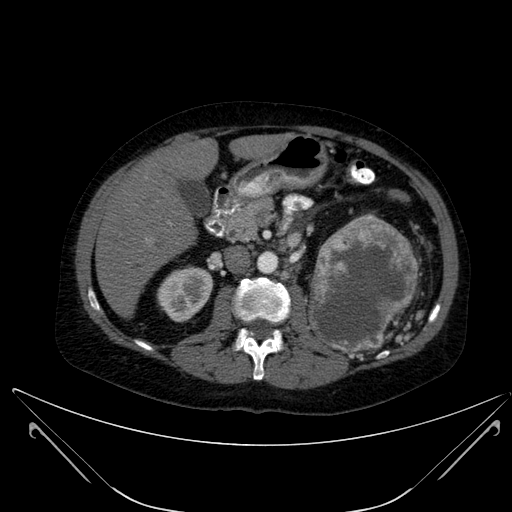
Contrast-enhanced CT, axial slice, soft-tissue window, mean of 3 thin slices.
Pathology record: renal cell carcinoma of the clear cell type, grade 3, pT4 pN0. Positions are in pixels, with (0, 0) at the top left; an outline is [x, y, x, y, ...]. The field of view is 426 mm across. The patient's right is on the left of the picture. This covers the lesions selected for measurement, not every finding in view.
A mass in the left kidney is seen (11.4 cm in long axis); outline [377, 220, 397, 230, 409, 243, 416, 264, 415, 285, 409, 301, 391, 317, 379, 345, 344, 352, 323, 343, 311, 328, 307, 312, 311, 280, 319, 251, 326, 239, 352, 222].